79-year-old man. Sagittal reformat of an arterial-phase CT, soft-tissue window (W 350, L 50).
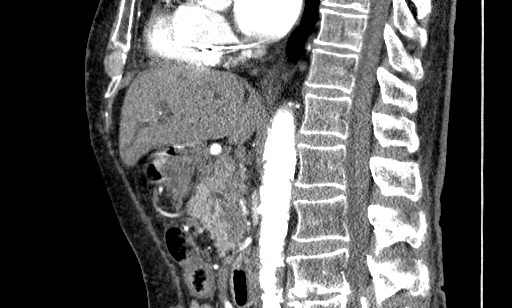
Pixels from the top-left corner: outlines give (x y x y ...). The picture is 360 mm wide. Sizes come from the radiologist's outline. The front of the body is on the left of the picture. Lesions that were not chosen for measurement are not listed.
[{"finding": "pancreatic head mass (part 1 of 3)", "details": "30 × 11 mm", "outline": "(210 195 240 195 238 196 241 198 237 199 239 202 238 206 241 207 231 210 216 210 201 206 205 204 200 201 209 199 207 196)"}, {"finding": "pancreatic head mass (part 2 of 3)", "details": "21 mm in long axis", "outline": "(212 212 236 213 219 217 208 216 207 214)"}, {"finding": "pancreatic head mass (part 3 of 3)", "details": "34 × 23 mm, about 75 HU", "outline": "(235 219 243 223 246 229 239 231 246 232 243 233 242 237 238 238 238 243 228 250 217 250 217 248 219 247 213 245 214 243 213 242 216 240 211 231 224 229 203 226 208 223 200 220)"}]
Pathology of the pancreatic head mass: pancreatic ductal adenocarcinoma.